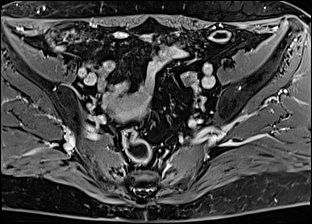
Post-contrast fat-suppressed T1-weighted MRI, axial slice.
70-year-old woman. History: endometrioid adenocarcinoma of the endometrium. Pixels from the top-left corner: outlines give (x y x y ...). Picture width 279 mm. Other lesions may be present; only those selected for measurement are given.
- Edge of the uterus: 22 × 18 mm; outline (124 101 133 101 138 107 137 115 128 120 119 119 115 113 116 107)